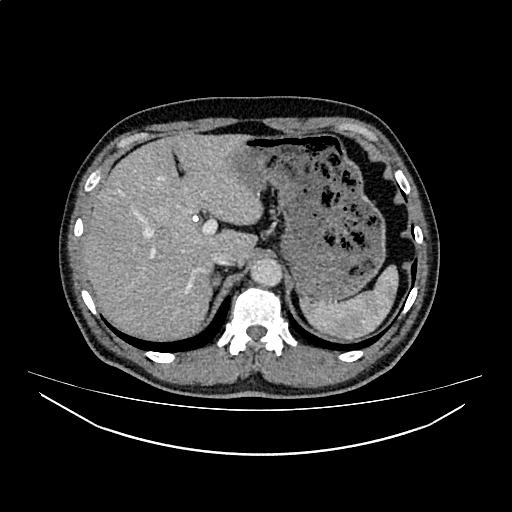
Picture 1: Contrast-enhanced CT, axial slice, soft-tissue window (W 350, L 50).
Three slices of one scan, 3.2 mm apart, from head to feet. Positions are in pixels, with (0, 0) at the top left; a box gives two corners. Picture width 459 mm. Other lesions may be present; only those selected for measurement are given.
FINDINGS: The picture shows the outer part of the right adrenal mass, 0.9 cm in long axis; box x1=212 y1=276 x2=220 y2=285.
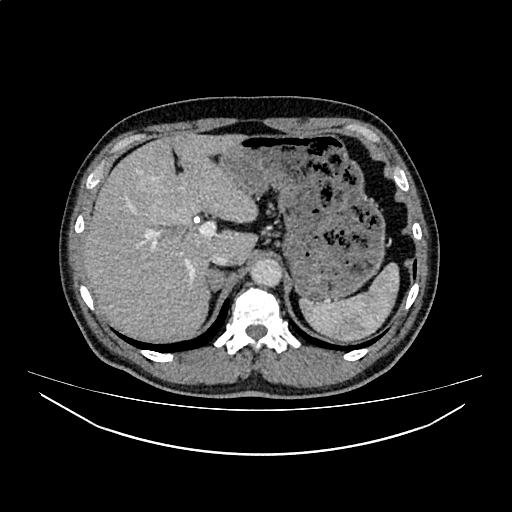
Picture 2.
FINDINGS: The picture shows the edge of the right adrenal mass, 1.9 cm in long axis; box x1=206 y1=270 x2=224 y2=287.
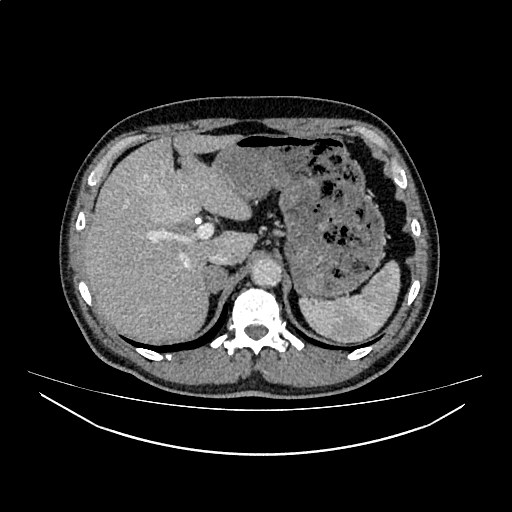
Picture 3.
FINDINGS: Right adrenal mass: 2.5 × 2.1 cm; box x1=201 y1=265 x2=226 y2=289.